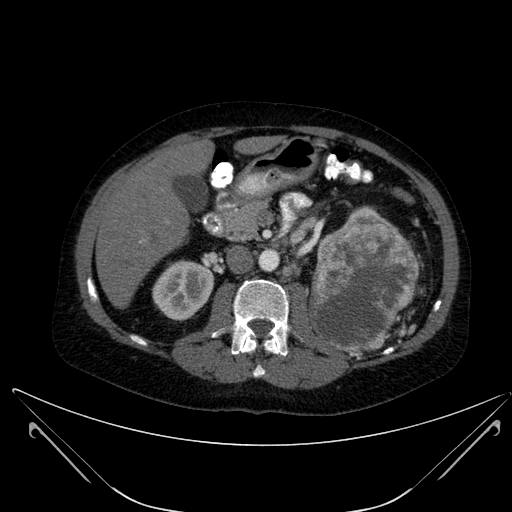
Picture 1: Axial slice of a contrast-enhanced CT, soft-tissue window (W 450, L 110), mean of 3 thin slices. 426 mm wide.
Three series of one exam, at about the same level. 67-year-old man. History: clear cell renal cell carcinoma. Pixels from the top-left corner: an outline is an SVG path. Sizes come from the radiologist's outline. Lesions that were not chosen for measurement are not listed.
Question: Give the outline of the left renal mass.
Answer: Outline M347 224H385L401 234L415 257L417 276L412 295L394 318L379 346L352 351L334 348L317 335L309 314L311 284L320 254L329 238Z, 11.2 × 8.4 cm, mean 60 HU.
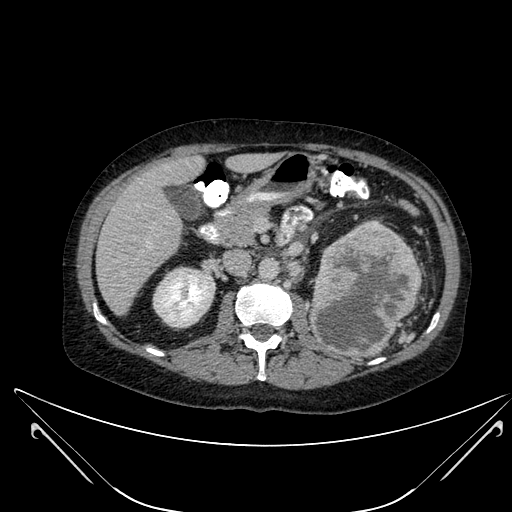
Picture 2: Axial slice of a venous-phase CT, soft-tissue window (W 350, L 50). 425 mm wide.
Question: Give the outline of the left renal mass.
Answer: Outline M379 225L397 235L410 249L421 277L418 293L412 307L400 319L379 353L366 356L337 353L321 343L310 323L312 298L322 256L333 241L360 226Z, 11.2 cm in long axis, averaging 60 HU.
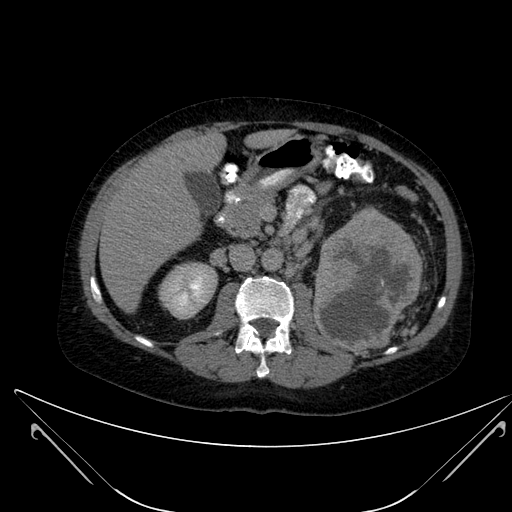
Picture 3: Axial slice of a contrast-enhanced CT (delayed phase), soft-tissue window (W 400, L 90), mean of 3 thin slices. 423 mm wide.
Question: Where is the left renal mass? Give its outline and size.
Answer: Outline M379 214L390 219L411 238L421 260L420 282L416 297L403 308L392 327L387 343L348 349L327 340L315 323L313 302L316 277L325 247L341 227L360 215Z, 11.5 cm in long axis, about 55 HU.
Mean attenuation of the left renal mass: 60 HU on picture 1, 60 HU on picture 2 (venous phase) and 55 HU on picture 3 (delayed phase).